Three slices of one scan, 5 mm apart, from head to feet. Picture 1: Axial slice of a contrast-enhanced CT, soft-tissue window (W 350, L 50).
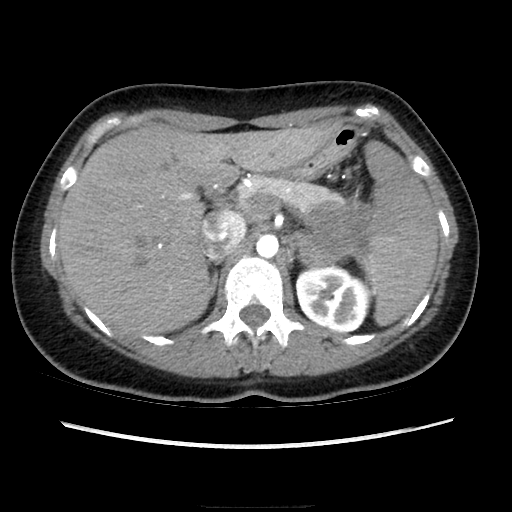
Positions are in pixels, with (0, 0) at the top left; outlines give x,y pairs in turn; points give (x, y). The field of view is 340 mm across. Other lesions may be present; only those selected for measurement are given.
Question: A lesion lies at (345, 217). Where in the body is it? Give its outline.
Answer: Tumor in the pancreas, 60 × 38 mm, about 65 HU; outline (359,201,366,202,372,209,365,238,361,246,337,263,319,268,310,268,298,261,294,234,304,226,303,218,323,204).
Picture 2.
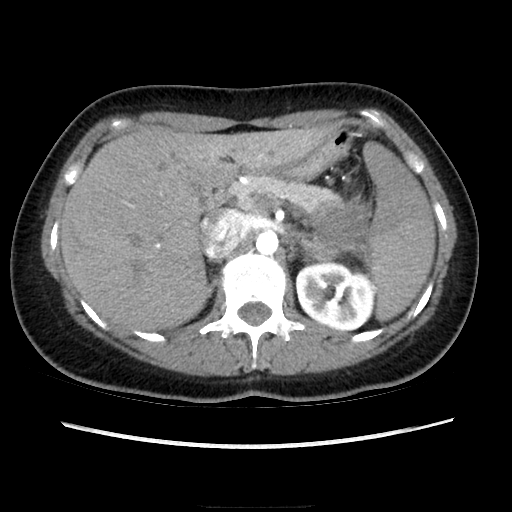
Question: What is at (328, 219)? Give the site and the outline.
Answer: Tumor in the pancreas, 53 mm in long axis, mean 60 HU; outline (358,197,368,202,370,226,362,246,325,261,305,251,302,240,317,233,311,219,322,204,332,199,335,208,342,209,346,201).
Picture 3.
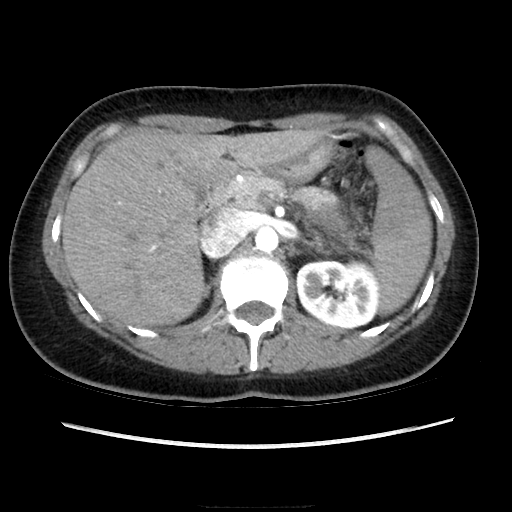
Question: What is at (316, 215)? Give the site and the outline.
Answer: Outer part of the tumor in the pancreas, 32 mm in long axis; outline (325,203,333,203,342,207,351,225,350,237,345,239,337,238,313,226,309,221,311,209,317,205).
Pathology of the tumor in the pancreas: ductal adenocarcinoma of the pancreas.